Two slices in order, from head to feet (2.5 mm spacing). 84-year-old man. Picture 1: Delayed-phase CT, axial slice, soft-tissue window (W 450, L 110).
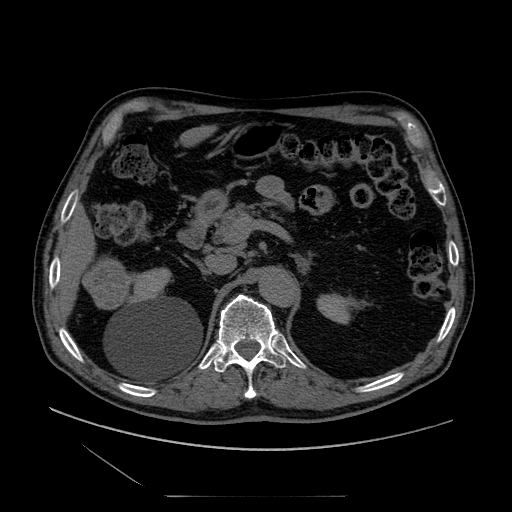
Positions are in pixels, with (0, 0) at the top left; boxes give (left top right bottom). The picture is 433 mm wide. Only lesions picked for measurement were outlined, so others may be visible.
Measured lesions: The picture shows a mass in the right kidney, 4.5 × 4.0 cm; box (82 257 129 309). Lesion in the left adrenal gland: 2.0 × 1.2 cm; box (294 253 310 274).
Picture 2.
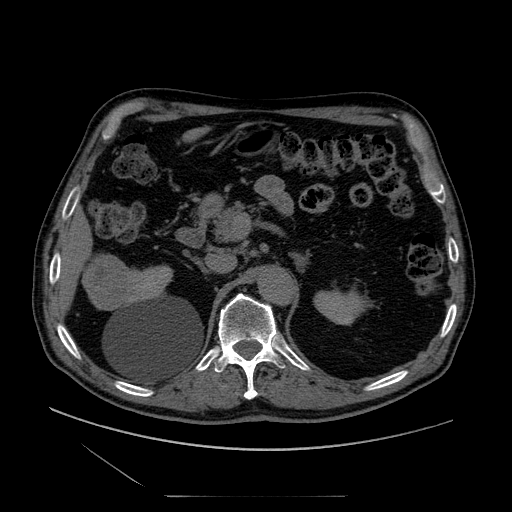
A mass in the right kidney is seen (4.9 cm in long axis); box (82 254 131 310). Lesion in the left adrenal gland: 1.9 × 1.0 cm; box (293 253 305 273).
Pathology of the mass in the right kidney: clear cell renal cell carcinoma.